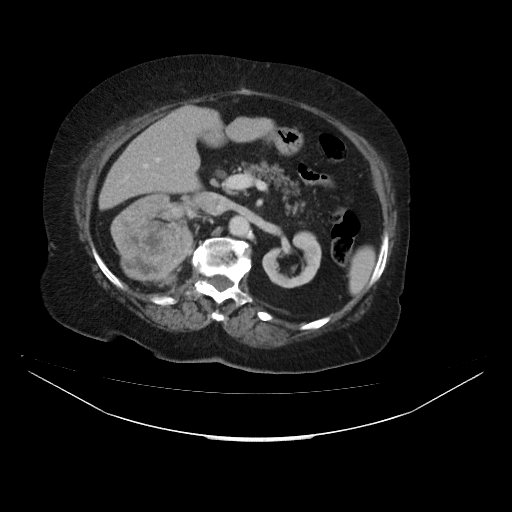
Picture 1: Axial slice of a contrast-enhanced CT (venous phase), soft-tissue window (W 400, L 40).
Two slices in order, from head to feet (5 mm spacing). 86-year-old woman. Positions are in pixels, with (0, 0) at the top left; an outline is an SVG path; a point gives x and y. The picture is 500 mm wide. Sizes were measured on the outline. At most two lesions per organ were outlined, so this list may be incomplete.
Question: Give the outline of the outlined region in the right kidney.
Answer: Outline M149 196L161 198L175 222L187 229L192 238L187 254L173 270V281L168 284L127 276L121 267V255L111 233L112 221L117 214Z, 88 × 73 mm, mean 55 HU.
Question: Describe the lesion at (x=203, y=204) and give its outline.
Answer: Edge of the venous tumor thrombus, 29 mm in long axis; outline M210 193L219 200L218 209L214 214L208 213L194 203L192 195Z.
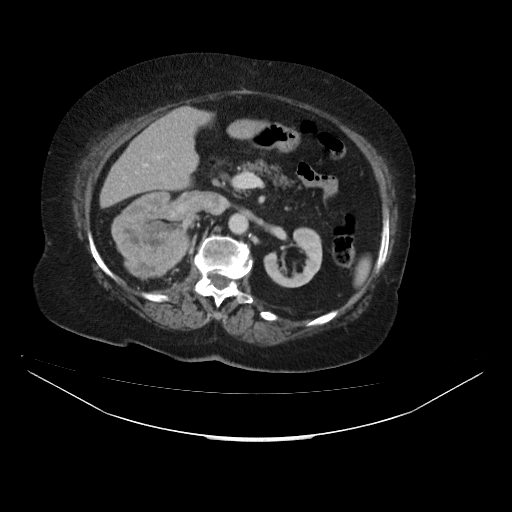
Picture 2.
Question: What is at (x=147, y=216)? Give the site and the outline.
Answer: Outlined region in the right kidney, 79 × 77 mm, averaging 65 HU; outline M144 197L159 199L157 208L162 216L163 226L184 233L188 245L184 257L164 273L154 276H140L127 271L124 257L118 250L112 233V225L117 215L132 202Z.
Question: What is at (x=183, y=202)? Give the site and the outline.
Answer: Venous tumor thrombus, 50 × 22 mm, about 80 HU; outline M188 192L209 193L217 195L220 199L219 205L216 208L197 209L181 220L173 217L171 211L177 198Z.
The tumor in the right kidney proved to be clear cell RCC.